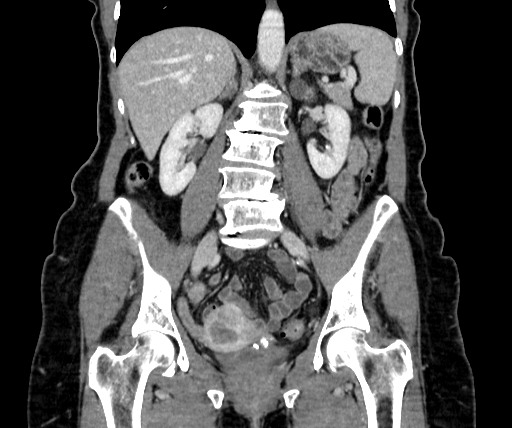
TECHNIQUE: Contrast-enhanced CT (venous phase), coronal reformat, soft-tissue window (W 350, L 50).
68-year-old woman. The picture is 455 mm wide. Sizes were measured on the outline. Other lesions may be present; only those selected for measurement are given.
FINDINGS:
1. The picture shows the whole right adrenal gland, 23 mm in long axis.
2. The picture shows the uterus (wall and tumor together), 64 × 43 mm.
3. A left adrenal lesion is seen (15 mm in long axis).
IMPRESSION: Tissue diagnosis of the tumor in the uterus: endometrioid endometrial carcinoma.